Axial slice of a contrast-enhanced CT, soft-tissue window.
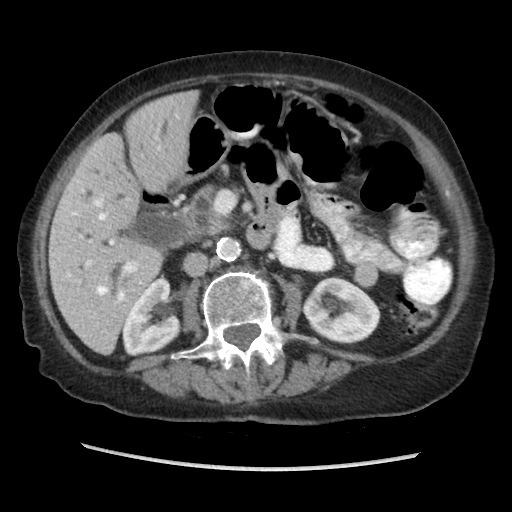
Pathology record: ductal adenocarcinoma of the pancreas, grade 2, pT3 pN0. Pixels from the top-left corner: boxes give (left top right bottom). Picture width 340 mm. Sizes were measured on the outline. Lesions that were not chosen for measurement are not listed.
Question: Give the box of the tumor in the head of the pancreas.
Answer: Box (195 214 207 228), 10 × 8 mm.